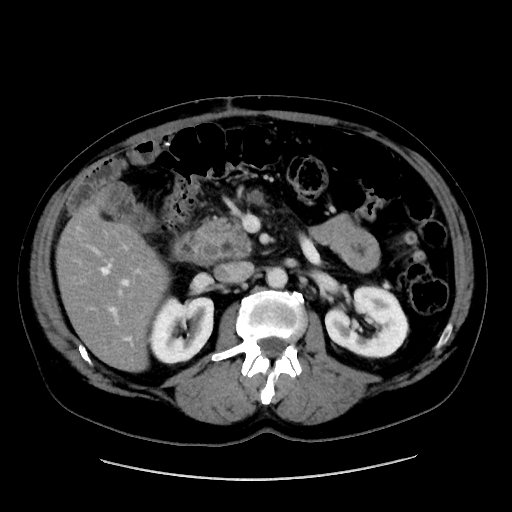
Picture 1: Venous-phase CT, axial slice, soft-tissue window.
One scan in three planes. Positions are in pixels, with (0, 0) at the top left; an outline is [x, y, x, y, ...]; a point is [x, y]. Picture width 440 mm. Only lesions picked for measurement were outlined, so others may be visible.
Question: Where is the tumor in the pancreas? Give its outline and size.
Answer: Outline [208, 241, 216, 242, 219, 249, 218, 256, 209, 258, 204, 257, 201, 251, 204, 243], 16 × 16 mm.
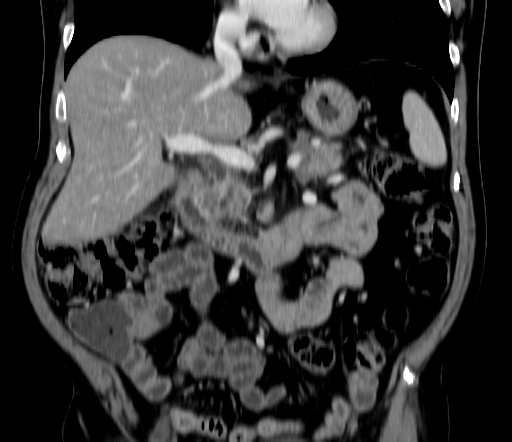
Picture 2: Contrast-enhanced CT (venous phase), coronal reformat, soft-tissue window (W 300, L 70).
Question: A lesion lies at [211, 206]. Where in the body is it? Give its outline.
Answer: Tumor in the pancreas, 22 × 16 mm; outline [204, 192, 218, 192, 220, 195, 217, 211, 214, 214, 207, 214, 201, 208, 202, 196].
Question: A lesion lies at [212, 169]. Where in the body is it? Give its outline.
Answer: Pancreatic lesion, 24 mm in long axis; outline [207, 163, 220, 163, 226, 166, 226, 179, 216, 179, 213, 172, 207, 170, 202, 166].
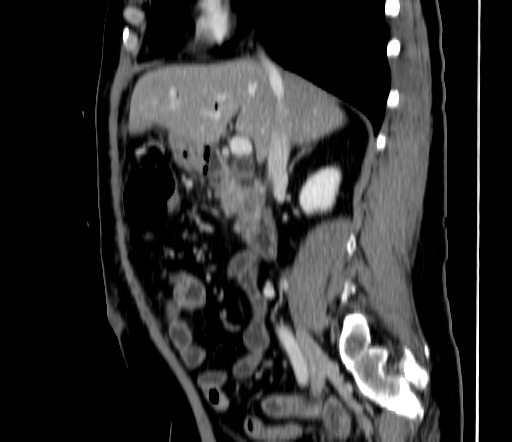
Picture 3: Contrast-enhanced CT (venous phase), sagittal reformat, soft-tissue window.
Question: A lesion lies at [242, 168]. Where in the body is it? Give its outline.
Answer: Pancreatic lesion, 19 × 7 mm; outline [250, 163, 255, 167, 248, 171, 236, 170, 237, 166, 234, 164].
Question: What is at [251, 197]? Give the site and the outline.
Answer: Tumor in the pancreas, 22 mm in long axis; outline [242, 192, 254, 192, 258, 198, 257, 211, 254, 214, 243, 213, 241, 201].
Over the whole scan the tumor in the pancreas measures 17 × 16 × 20 mm (long axis, short axis, height), about 3.0 mL.